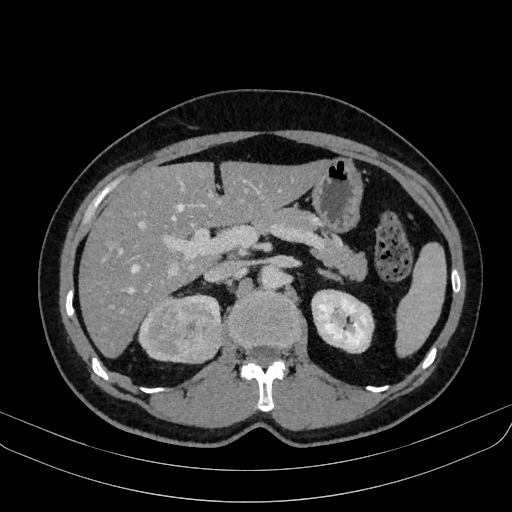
TECHNIQUE: Venous-phase CT, axial slice, soft-tissue window.
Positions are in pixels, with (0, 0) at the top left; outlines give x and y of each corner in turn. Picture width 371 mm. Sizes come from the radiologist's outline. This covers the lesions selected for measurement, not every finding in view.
FINDINGS:
1. The edge of the right renal mass (no. 1) is seen (21 × 13 mm); <outline>179 306 184 311 183 317 174 330 166 331 162 325 163 315 170 307</outline>.
2. A right renal mass (no. 2) is seen (39 × 32 mm); <outline>206 313 212 315 220 327 219 345 214 356 197 363 187 362 181 357 178 350 179 326 189 315</outline>.
IMPRESSION: Pathology of the right renal mass (no. 2): clear cell RCC.